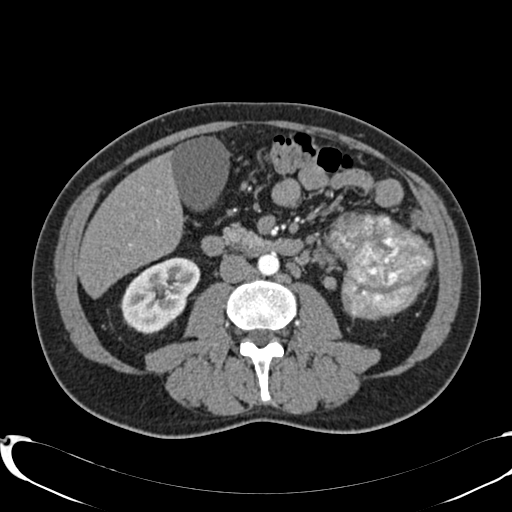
Picture 1: Axial slice of a contrast-enhanced CT (arterial phase), soft-tissue window (W 400, L 40), mean of 3 thin slices. 382 mm wide.
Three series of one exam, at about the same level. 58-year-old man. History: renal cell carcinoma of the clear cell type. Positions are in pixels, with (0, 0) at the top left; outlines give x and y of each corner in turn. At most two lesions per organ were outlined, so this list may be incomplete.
The region outlined for the tumor in the left kidney is seen (82 × 79 mm, about 95 HU); <outline>372 212 394 220 424 239 432 253 432 264 420 293 407 306 384 317 355 316 347 313 343 305 342 287 346 265 331 247 330 233 338 219 354 213</outline>.
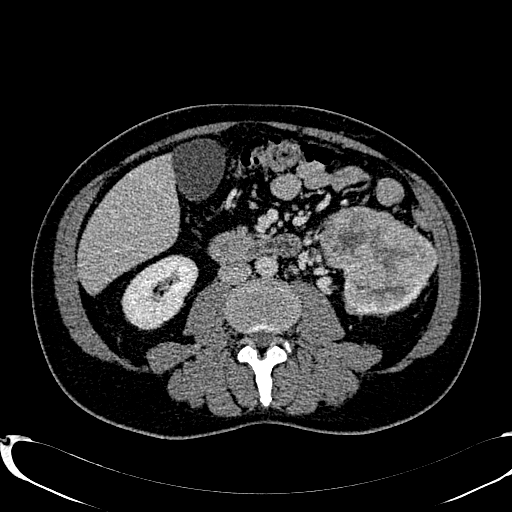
Picture 2: Venous-phase CT, axial slice, soft-tissue window (W 300, L 70). 382 mm wide.
The region outlined for the tumor in the left kidney is seen (89 × 79 mm, about 85 HU); <outline>351 207 387 213 428 240 434 251 435 263 416 297 405 306 383 313 348 313 344 297 345 272 327 262 321 243 328 215</outline>.
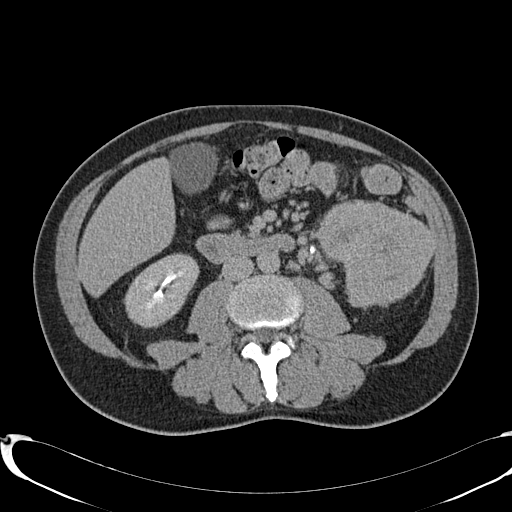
Picture 3: Delayed-phase CT, axial slice, soft-tissue window (W 400, L 40), mean of 3 thin slices. 383 mm wide.
The picture shows the region outlined for the tumor in the left kidney, 89 × 81 mm, about 70 HU; <outline>352 199 366 199 414 218 432 230 435 238 434 250 423 274 409 293 394 302 359 307 349 302 347 294 348 271 341 263 322 250 318 239 322 217 330 206</outline>.
Mean attenuation of the region outlined for the tumor in the left kidney: 95 HU on picture 1 (arterial phase), 85 HU on picture 2 (venous phase) and 70 HU on picture 3 (delayed phase).